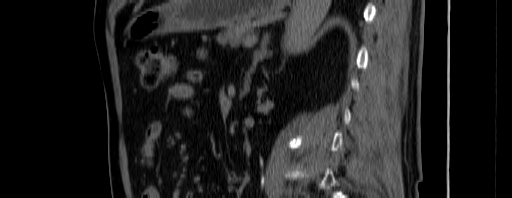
Sagittal reformat of a contrast-enhanced CT (delayed phase), soft-tissue window.
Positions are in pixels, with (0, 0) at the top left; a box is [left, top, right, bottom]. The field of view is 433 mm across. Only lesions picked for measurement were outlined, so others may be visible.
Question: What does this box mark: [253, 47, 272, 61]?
Answer: Left adrenal lesion, 17 × 10 mm.